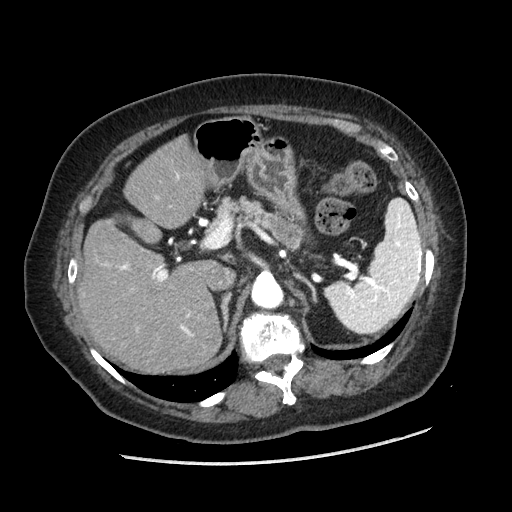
Picture 1: Contrast-enhanced CT, axial slice, soft-tissue window (W 400, L 50).
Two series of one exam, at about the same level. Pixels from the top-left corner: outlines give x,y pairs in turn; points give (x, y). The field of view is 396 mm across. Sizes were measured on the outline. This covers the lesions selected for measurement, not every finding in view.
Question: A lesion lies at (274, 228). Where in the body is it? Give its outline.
Answer: Pancreatic mass, 37 × 19 mm, about 85 HU; outline (270,213,300,227,301,235,296,249,290,249,278,241,271,232,263,227,261,220,263,214).
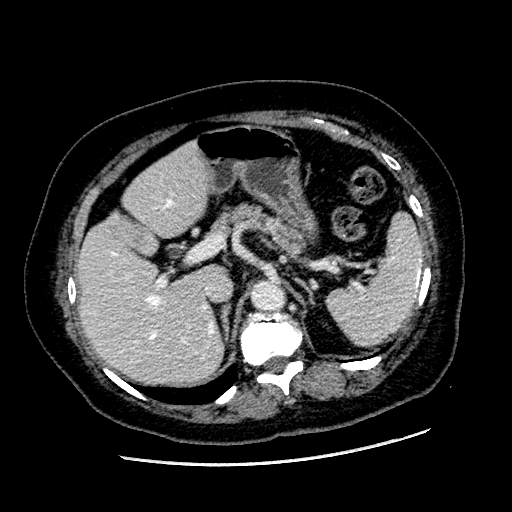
Picture 2: Venous-phase CT, axial slice, soft-tissue window (W 300, L 70).
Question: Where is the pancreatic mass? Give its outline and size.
Answer: Outline (270,218,276,218,295,228,305,241,306,248,305,252,302,253,294,253,277,243,272,237,266,226,267,220), 38 mm in long axis, about 90 HU.
Mean attenuation of the pancreatic mass: 85 HU on picture 1 and 90 HU on picture 2 (venous phase).